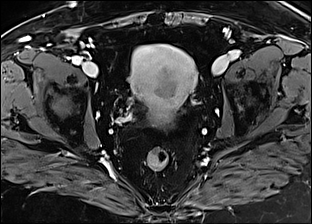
Picture 1: Post-contrast fat-suppressed T1-weighted MRI, axial slice. 279 mm wide.
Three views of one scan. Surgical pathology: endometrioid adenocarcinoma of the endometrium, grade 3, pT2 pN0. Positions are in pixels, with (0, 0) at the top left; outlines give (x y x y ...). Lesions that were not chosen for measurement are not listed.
The picture shows the uterus with the tumor inside it, 77 mm in long axis; outline (165 44 177 48 192 58 196 67 196 83 176 109 172 123 167 127 156 127 147 122 147 107 131 89 129 80 132 55 141 45).
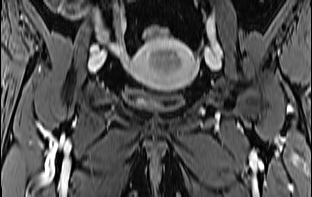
Picture 2: Coronal reformat of a post-contrast fat-suppressed T1-weighted MRI. 279 mm wide.
Uterus with the tumor inside it: 65 × 52 mm; outline (156 36 171 36 189 47 199 68 187 86 165 93 145 86 133 77 127 65 147 40).
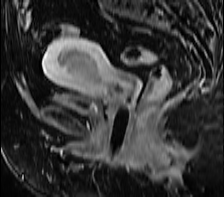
Picture 3: Sagittal reformat of a post-contrast fat-suppressed T1-weighted MRI. 200 mm wide.
The picture shows the uterus with the tumor inside it, 86 × 48 mm; outline (62 36 78 36 99 45 113 66 127 72 121 77 130 81 133 89 127 100 89 97 55 84 44 73 42 65 43 56 52 40).
Whole uterus with the tumor inside it: 77 × 62 mm across and 58 mm from top to bottom; volume about 110 mL.